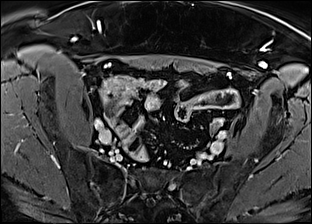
Post-contrast fat-suppressed T1-weighted MRI, oblique axial slice.
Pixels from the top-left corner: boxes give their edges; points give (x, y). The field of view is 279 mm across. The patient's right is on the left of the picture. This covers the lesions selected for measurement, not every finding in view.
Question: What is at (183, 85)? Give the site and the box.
Answer: Edge of the uterus; box (left=177, top=79, right=190, bottom=87).